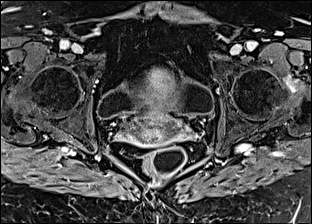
TECHNIQUE: Axial slice of a post-contrast fat-suppressed T1-weighted MRI.
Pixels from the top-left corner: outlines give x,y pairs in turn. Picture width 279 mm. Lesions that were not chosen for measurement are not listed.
FINDINGS: The picture shows the edge of the uterus, 4.4 cm in long axis; outline (154,64,167,65,171,68,178,82,177,100,170,110,165,111,154,110,148,106,142,94,142,79,146,70).